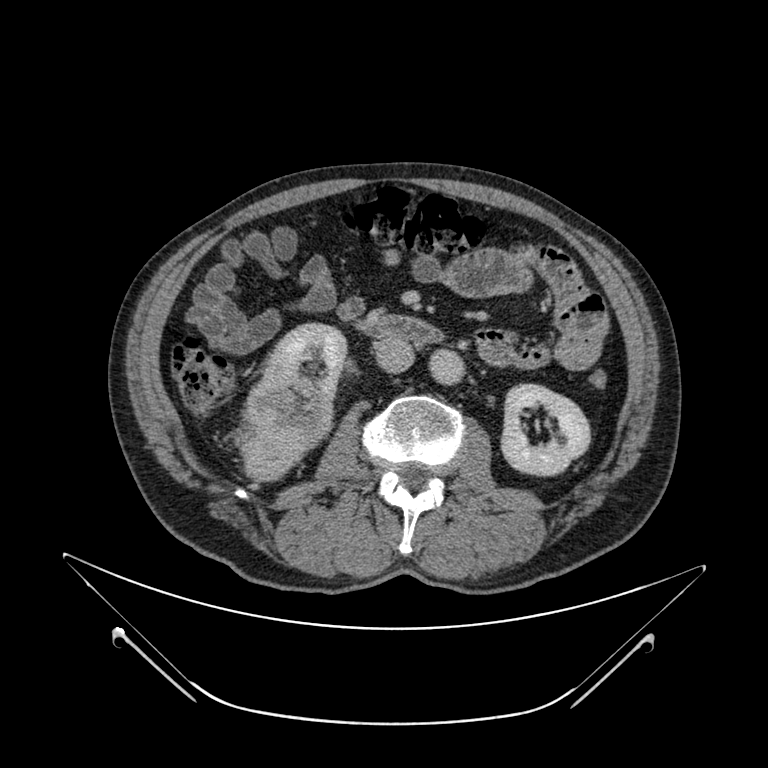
Picture 1: Axial slice of a venous-phase CT, soft-tissue window (W 400, L 50).
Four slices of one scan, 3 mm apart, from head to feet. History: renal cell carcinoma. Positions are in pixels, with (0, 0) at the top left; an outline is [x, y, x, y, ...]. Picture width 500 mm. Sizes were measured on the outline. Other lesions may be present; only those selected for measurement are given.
Outlined region in the right kidney: 72 × 55 mm; outline [268, 379, 301, 379, 328, 400, 333, 413, 332, 427, 319, 445, 294, 462, 277, 480, 261, 481, 250, 477, 243, 462, 241, 426, 245, 406, 252, 392].
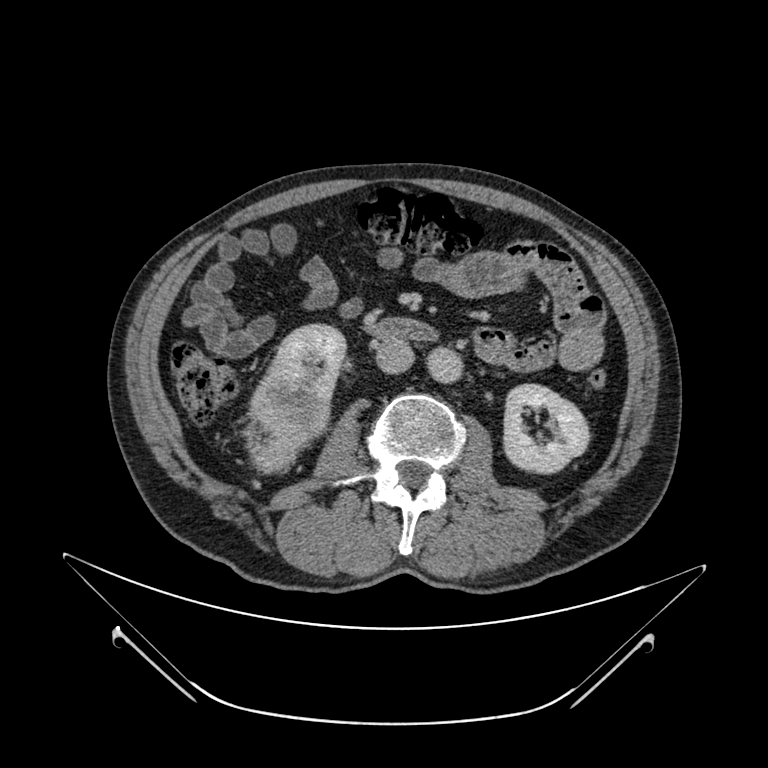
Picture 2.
The picture shows the outer part of the outlined region in the right kidney, 70 × 52 mm; outline [277, 372, 298, 373, 324, 390, 330, 404, 328, 419, 317, 436, 300, 449, 285, 472, 279, 475, 264, 475, 253, 465, 247, 446, 250, 399, 267, 376].
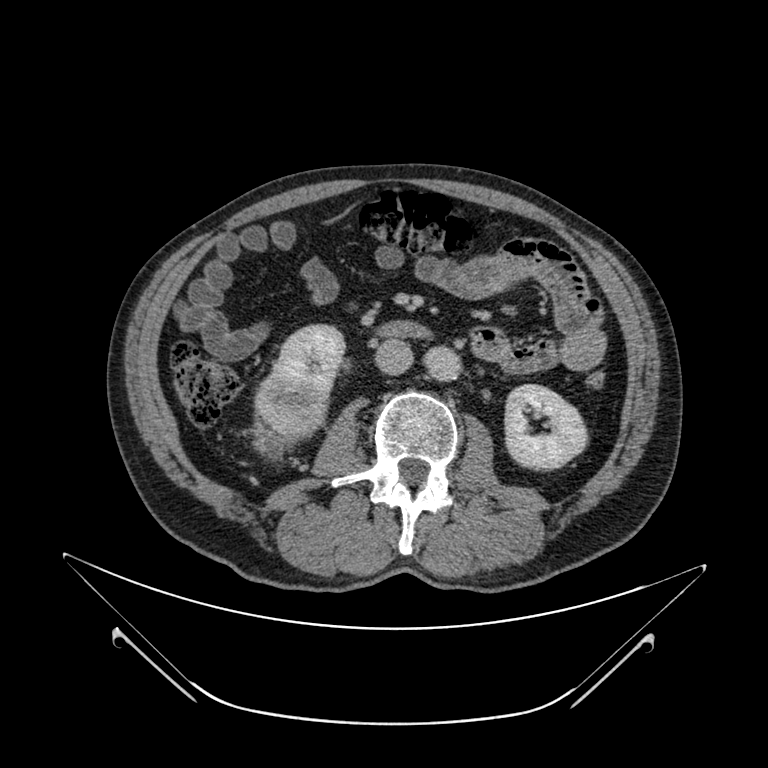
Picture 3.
Outer part of the outlined region in the right kidney: 60 mm in long axis; outline [276, 371, 290, 371, 301, 374, 319, 385, 327, 401, 327, 414, 315, 433, 288, 448, 284, 461, 277, 462, 261, 455, 254, 443, 252, 425, 255, 415, 255, 395, 263, 378].
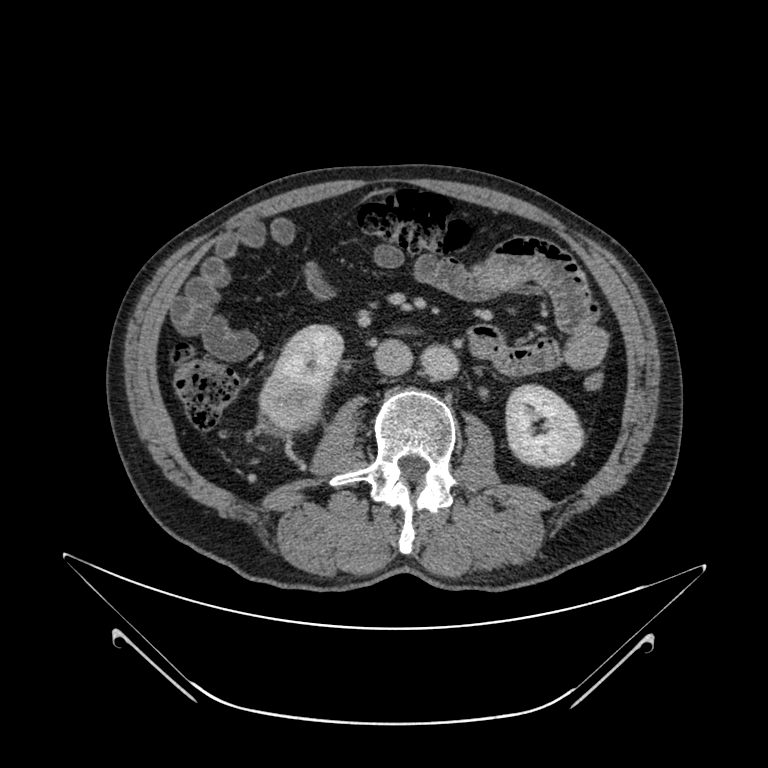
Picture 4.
The picture shows the edge of the outlined region in the right kidney, 48 × 41 mm; outline [280, 375, 296, 375, 313, 382, 321, 391, 323, 406, 318, 421, 312, 428, 301, 432, 288, 432, 277, 439, 270, 438, 260, 431, 258, 399, 261, 388, 267, 380].